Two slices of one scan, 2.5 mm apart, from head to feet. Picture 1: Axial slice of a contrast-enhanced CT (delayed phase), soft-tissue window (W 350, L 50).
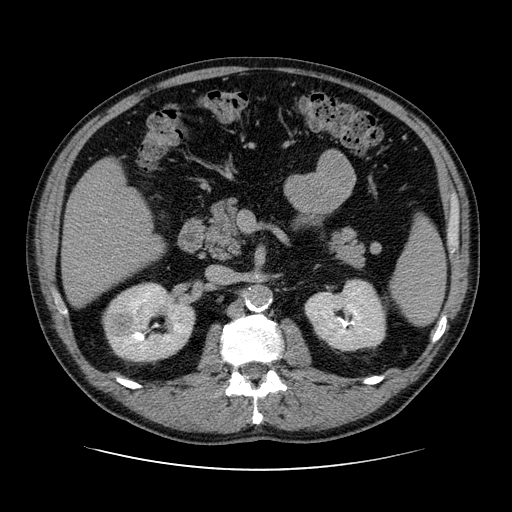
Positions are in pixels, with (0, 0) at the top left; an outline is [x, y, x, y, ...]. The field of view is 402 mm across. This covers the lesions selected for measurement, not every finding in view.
[{"finding": "right renal mass", "details": "22 × 20 mm, about 75 HU", "outline": "[115, 311, 126, 311, 132, 316, 132, 329, 125, 336, 114, 336, 109, 331, 109, 318]"}]
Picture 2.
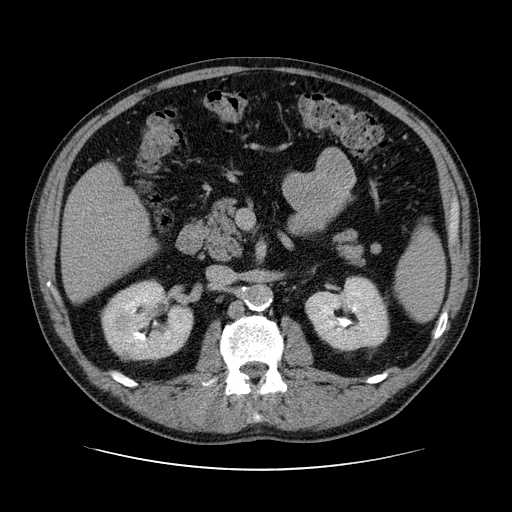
[{"finding": "right renal mass", "details": "19 × 16 mm, mean 95 HU", "outline": "[121, 311, 128, 312, 132, 320, 130, 330, 125, 334, 117, 332, 113, 326, 113, 319, 115, 314]"}]
The right renal mass proved to be clear cell RCC.